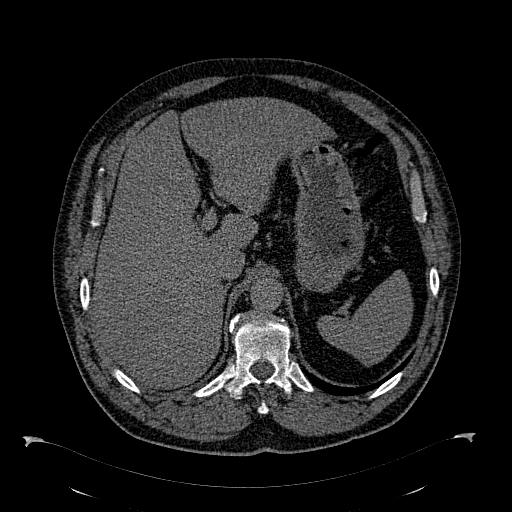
Delayed-phase CT, axial slice, soft-tissue window (W 450, L 110).
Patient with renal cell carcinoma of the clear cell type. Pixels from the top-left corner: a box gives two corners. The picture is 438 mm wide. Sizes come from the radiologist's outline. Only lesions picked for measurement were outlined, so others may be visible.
- Small part of the lesion in the spine: box x1=278 y1=361 x2=280 y2=362